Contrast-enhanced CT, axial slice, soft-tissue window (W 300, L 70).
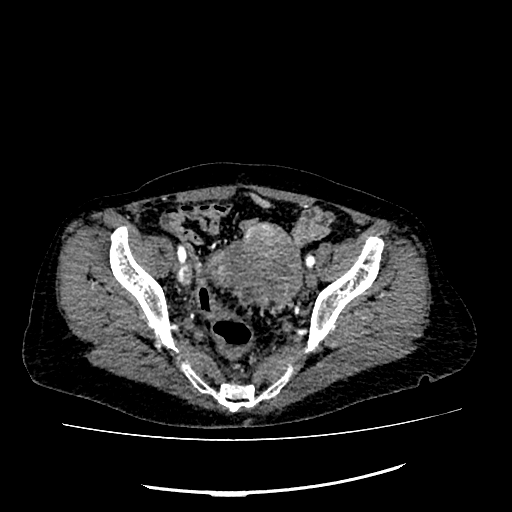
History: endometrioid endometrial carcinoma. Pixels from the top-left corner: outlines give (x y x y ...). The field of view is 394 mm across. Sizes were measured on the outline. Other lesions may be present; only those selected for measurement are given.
A mass in the pelvis is seen (6.4 cm in long axis, mean 55 HU); outline (239 241 282 245 297 249 302 264 302 280 293 301 279 309 241 302 226 287 223 260 226 250).